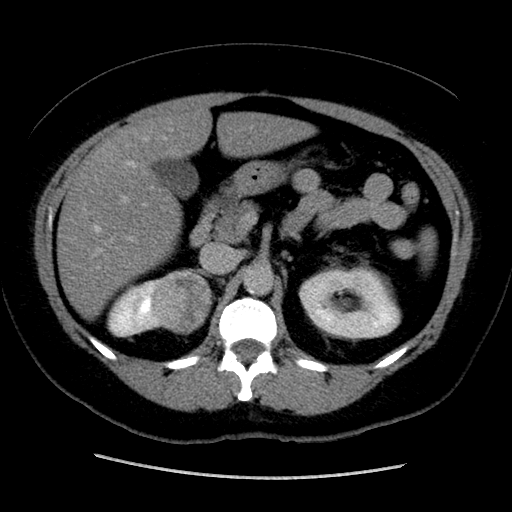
Axial slice of a contrast-enhanced CT (delayed phase), soft-tissue window (W 300, L 70).
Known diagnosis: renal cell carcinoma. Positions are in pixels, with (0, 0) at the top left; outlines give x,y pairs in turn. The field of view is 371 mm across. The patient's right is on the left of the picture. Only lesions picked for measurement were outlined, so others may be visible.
[{"finding": "mass in the right kidney", "details": "46 mm in long axis, about 80 HU", "outline": "(174,271,188,271,205,280,210,293,210,305,205,320,186,333,175,332,164,326,153,310,152,299,156,285,165,274)"}]